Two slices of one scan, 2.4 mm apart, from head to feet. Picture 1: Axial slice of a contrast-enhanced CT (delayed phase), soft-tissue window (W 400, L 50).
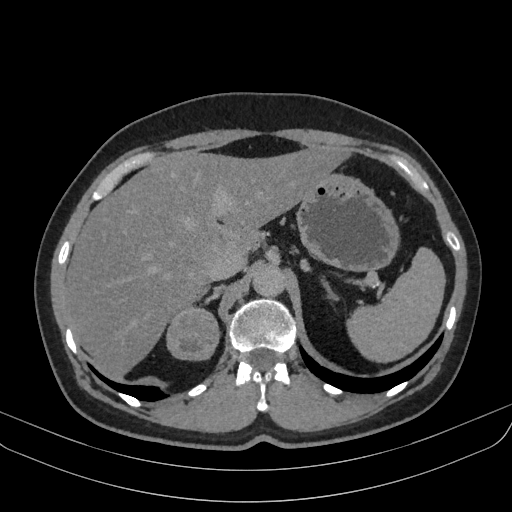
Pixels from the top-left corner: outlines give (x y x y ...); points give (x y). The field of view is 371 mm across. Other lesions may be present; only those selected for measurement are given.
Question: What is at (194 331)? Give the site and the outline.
Answer: Right renal mass, 41 mm in long axis, mean 50 HU; outline (191 308 200 308 210 312 215 319 218 328 218 339 212 355 200 360 187 360 174 356 169 351 166 341 168 326 173 318 180 312).
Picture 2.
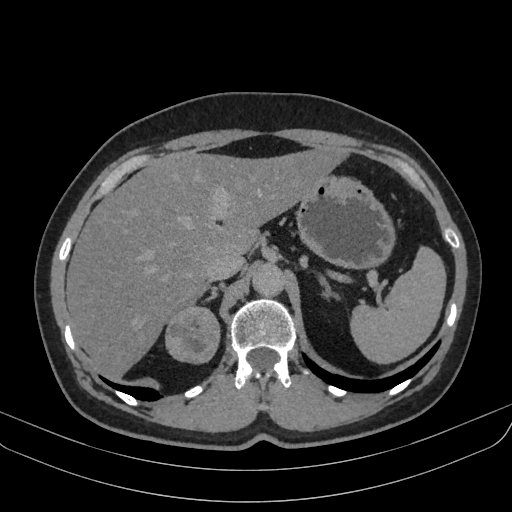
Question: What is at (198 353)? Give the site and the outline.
Answer: Right renal mass, 43 mm in long axis, averaging 50 HU; outline (201 307 207 309 215 316 219 326 219 340 215 352 210 359 202 363 178 360 171 356 166 347 165 332 170 319 186 308).
Pathology of the right renal mass: clear cell RCC.